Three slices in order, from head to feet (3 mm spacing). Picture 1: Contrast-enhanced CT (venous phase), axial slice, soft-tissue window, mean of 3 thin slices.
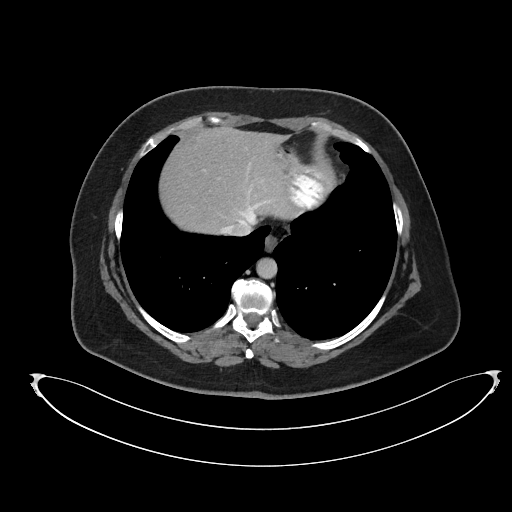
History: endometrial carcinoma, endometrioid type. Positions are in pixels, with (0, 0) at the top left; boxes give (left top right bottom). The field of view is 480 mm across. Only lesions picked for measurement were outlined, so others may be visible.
- Outer part of the lesion in the liver (no. 1): 0.7 cm in long axis; box (283 169 289 175)
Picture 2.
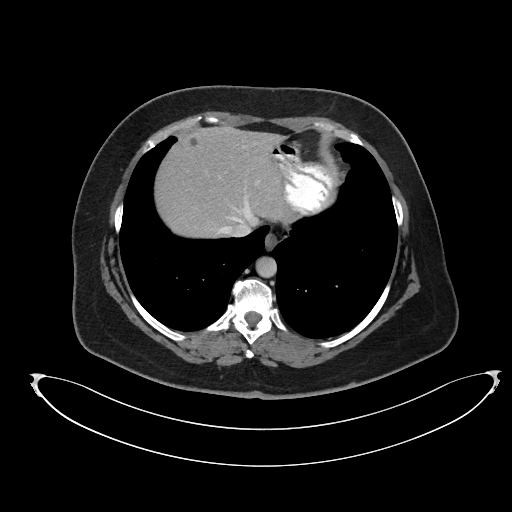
- Lesion in the liver (no. 2): 0.9 cm in long axis; box (189 137 197 145)
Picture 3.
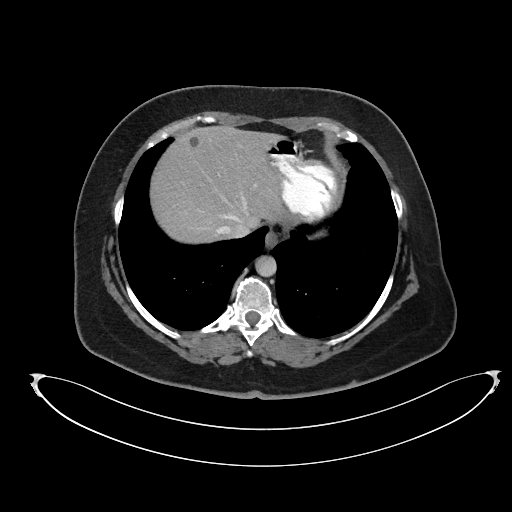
- Lesion in the liver (no. 2): 1.1 × 1.0 cm; box (189 136 198 146)